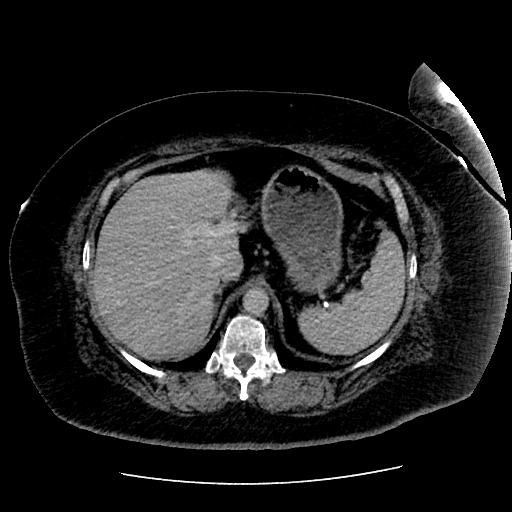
Axial slice of a contrast-enhanced CT, soft-tissue window (W 300, L 70).
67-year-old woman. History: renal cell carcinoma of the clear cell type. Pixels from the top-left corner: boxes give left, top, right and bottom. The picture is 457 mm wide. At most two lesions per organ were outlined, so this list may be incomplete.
A lesion in the right adrenal gland is seen (1.4 cm in long axis, about −10 HU); <box>211 291 221 306</box>.